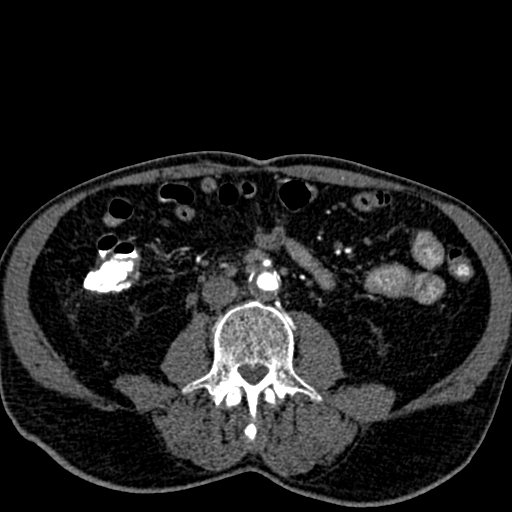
Picture 1: Axial slice of a contrast-enhanced CT (arterial phase), soft-tissue window (W 450, L 110).
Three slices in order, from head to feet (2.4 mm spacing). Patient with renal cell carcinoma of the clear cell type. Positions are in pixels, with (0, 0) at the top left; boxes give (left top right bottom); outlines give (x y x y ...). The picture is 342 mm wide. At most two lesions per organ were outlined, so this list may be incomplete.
- Outer part of the para-aortic lymph node: 8 × 7 mm; box (226 265 236 275)
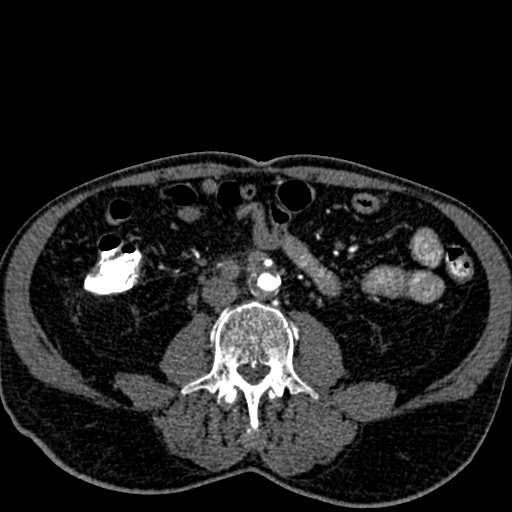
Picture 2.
- Edge of the para-aortic lymph node: 14 × 11 mm; outline (230 260 234 261 237 267 236 277 231 280 226 279 221 271 222 264)
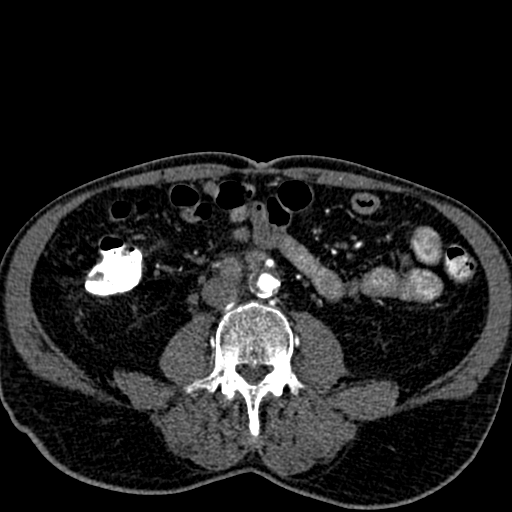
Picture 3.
- Para-aortic lymph node: 14 mm in short axis, mean 70 HU; outline (227 258 234 258 239 263 241 271 241 279 238 284 231 284 224 279 220 273 220 265)